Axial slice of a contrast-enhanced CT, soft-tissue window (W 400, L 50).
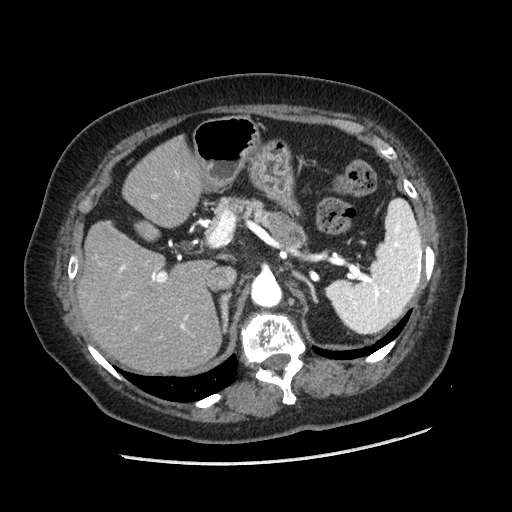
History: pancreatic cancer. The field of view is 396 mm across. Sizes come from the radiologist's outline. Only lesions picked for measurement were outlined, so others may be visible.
FINDINGS: A mass in the pancreas is seen (4.0 × 1.9 cm).